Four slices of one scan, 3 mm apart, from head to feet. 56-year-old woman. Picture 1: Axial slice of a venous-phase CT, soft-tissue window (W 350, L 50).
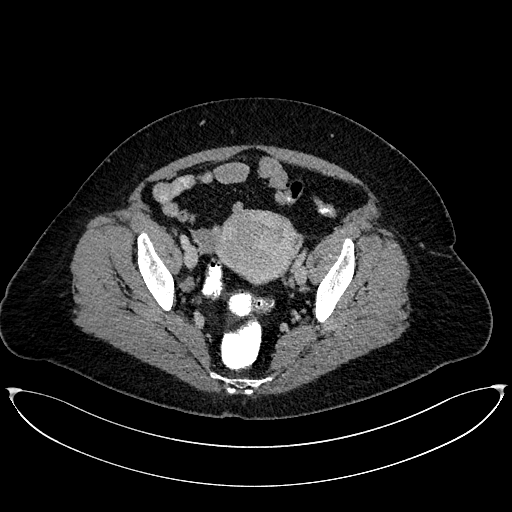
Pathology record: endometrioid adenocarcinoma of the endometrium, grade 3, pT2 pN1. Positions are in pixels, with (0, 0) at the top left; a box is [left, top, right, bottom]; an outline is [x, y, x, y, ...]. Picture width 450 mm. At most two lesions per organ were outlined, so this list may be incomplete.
| Finding | Details | Position |
|---|---|---|
| Pelvic lymph node | 1.4 cm in short axis, about 40 HU | outline [188, 276, 190, 276, 192, 277, 194, 281, 194, 288, 188, 292, 184, 292, 179, 287, 179, 284, 180, 282, 184, 281] |
| Uterus (wall and tumor together) | 7.3 cm in long axis, about 90 HU | outline [259, 209, 277, 214, 289, 221, 296, 234, 295, 252, 284, 271, 264, 283, 253, 283, 230, 269, 215, 250, 215, 243, 226, 220, 241, 210] |
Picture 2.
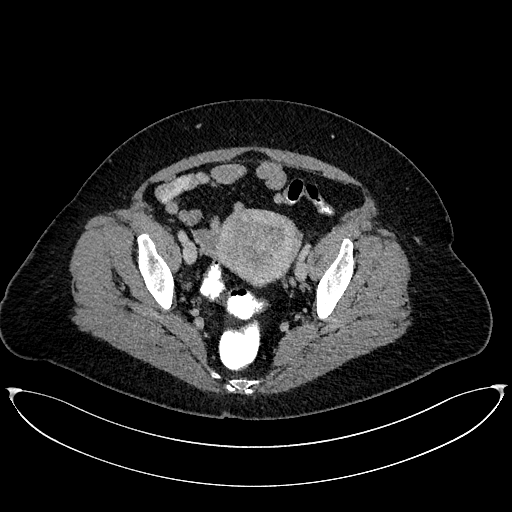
| Finding | Details | Position |
|---|---|---|
| Pelvic lymph node | 0.9 cm in short axis, averaging 5 HU | box [181, 281, 192, 290] |
| Uterus (wall and tumor together) | 7.5 × 6.9 cm, mean 85 HU | outline [256, 208, 281, 214, 291, 219, 298, 231, 294, 257, 286, 272, 277, 279, 256, 286, 246, 281, 218, 257, 217, 244, 222, 224, 231, 212] |
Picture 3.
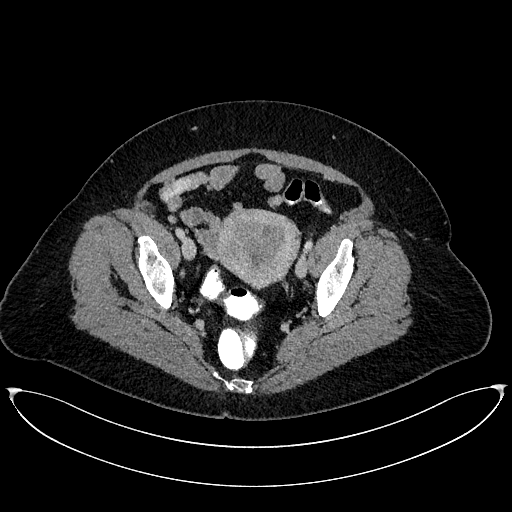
- Uterus (wall and tumor together): 7.4 × 7.1 cm, mean 80 HU; outline [239, 210, 260, 210, 283, 216, 295, 224, 298, 231, 298, 247, 289, 268, 281, 278, 261, 288, 250, 285, 222, 265, 218, 244, 222, 227, 231, 213]
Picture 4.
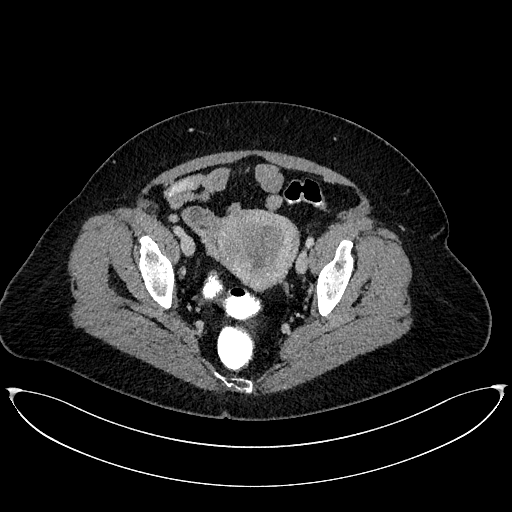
- Uterus (wall and tumor together): 7.4 × 7.3 cm, averaging 80 HU; outline [260, 210, 282, 216, 293, 223, 297, 232, 296, 251, 287, 273, 265, 289, 258, 291, 251, 288, 224, 267, 218, 257, 217, 236, 225, 219, 238, 211]